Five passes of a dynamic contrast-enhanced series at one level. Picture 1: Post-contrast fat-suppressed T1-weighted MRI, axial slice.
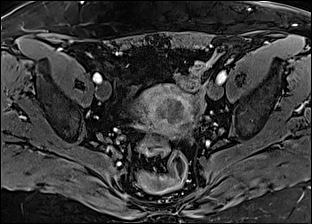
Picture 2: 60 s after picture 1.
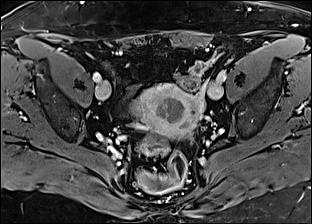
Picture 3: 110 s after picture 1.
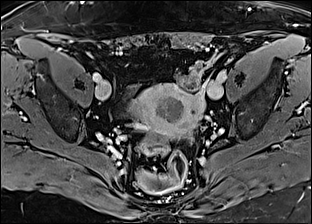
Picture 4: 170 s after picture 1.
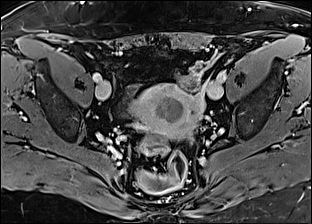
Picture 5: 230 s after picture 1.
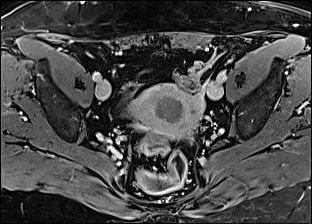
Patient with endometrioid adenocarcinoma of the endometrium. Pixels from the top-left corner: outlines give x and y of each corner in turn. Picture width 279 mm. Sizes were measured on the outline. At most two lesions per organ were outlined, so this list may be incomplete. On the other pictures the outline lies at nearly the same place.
The picture shows the uterus with the tumor inside it, 69 × 47 mm; <outline>159 83 172 83 190 95 199 93 204 100 202 115 197 123 188 131 177 134 161 132 147 126 128 112 128 104 145 89</outline>.
Compared with picture 1, the uterus with the tumor inside it has a signal of 1.3× on picture 2, 1.3× on picture 3, 1.3× on picture 4 and 1.3× on picture 5.